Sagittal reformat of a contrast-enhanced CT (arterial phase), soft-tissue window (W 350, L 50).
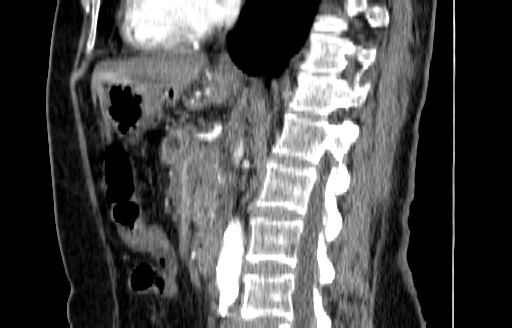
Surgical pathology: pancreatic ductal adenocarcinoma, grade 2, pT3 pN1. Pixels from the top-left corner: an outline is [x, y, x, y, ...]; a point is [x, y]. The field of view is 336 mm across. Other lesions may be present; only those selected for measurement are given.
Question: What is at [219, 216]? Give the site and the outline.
Answer: Mass in the head of the pancreas, 29 × 22 mm; outline [209, 187, 235, 188, 236, 204, 231, 217, 224, 224, 209, 223, 214, 204, 208, 189].